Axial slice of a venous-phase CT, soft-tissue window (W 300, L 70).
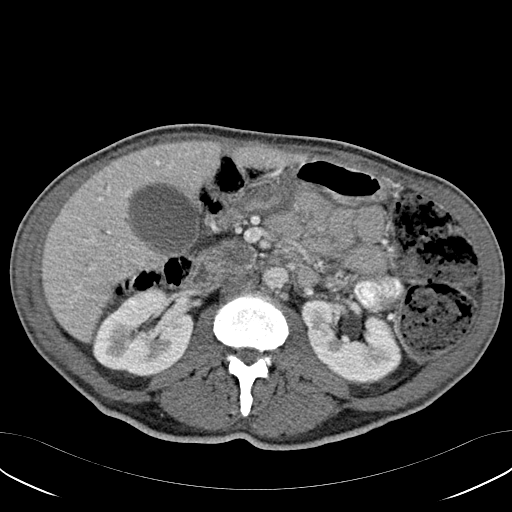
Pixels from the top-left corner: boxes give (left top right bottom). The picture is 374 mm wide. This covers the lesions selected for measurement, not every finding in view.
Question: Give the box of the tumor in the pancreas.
Answer: Box (220 241 255 273), 2.7 cm in long axis, averaging 55 HU.